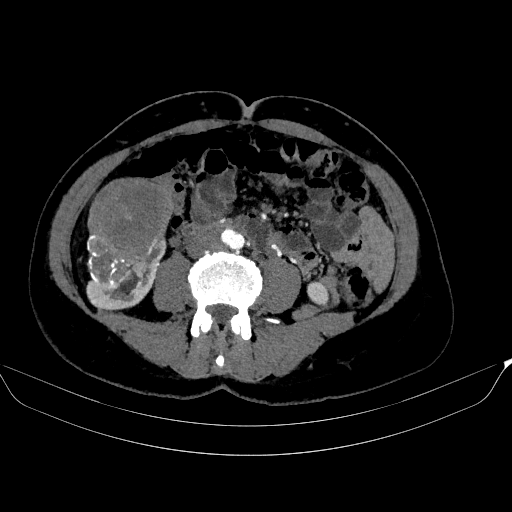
Picture 1: Axial slice of an arterial-phase CT, soft-tissue window (W 300, L 70).
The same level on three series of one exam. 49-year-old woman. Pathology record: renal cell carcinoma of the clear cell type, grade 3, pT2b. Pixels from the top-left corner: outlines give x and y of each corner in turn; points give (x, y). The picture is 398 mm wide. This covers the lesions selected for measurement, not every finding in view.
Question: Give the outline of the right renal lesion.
Answer: <outline>91 235 99 237 107 242 116 255 128 264 130 275 126 281 109 285 101 284 94 280 88 266 89 254 87 242</outline>, 4.5 cm in long axis, mean 65 HU.
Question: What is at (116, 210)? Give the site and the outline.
Answer: Tumor in the right kidney, 6.9 × 6.5 cm, mean 45 HU; <outline>132 178 153 183 164 188 171 200 170 215 158 245 151 253 135 260 121 257 106 239 91 233 88 227 88 212 92 202 105 185 115 179</outline>.
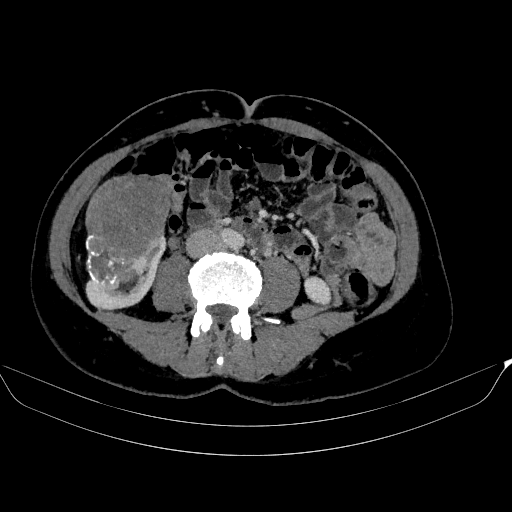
Picture 2: Axial slice of a contrast-enhanced CT (venous phase), soft-tissue window (W 300, L 70).
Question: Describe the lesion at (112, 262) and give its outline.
Answer: Right renal lesion, 4.7 × 3.1 cm, about 65 HU; <outline>88 236 93 236 125 252 131 263 132 278 127 281 102 284 93 280 86 264 86 242</outline>.
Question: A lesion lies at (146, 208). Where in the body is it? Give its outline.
Answer: Tumor in the right kidney, 6.9 × 6.1 cm, mean 45 HU; <outline>131 176 147 179 162 186 167 193 169 206 164 225 158 237 145 249 127 251 90 233 86 227 87 204 97 187 110 178</outline>.
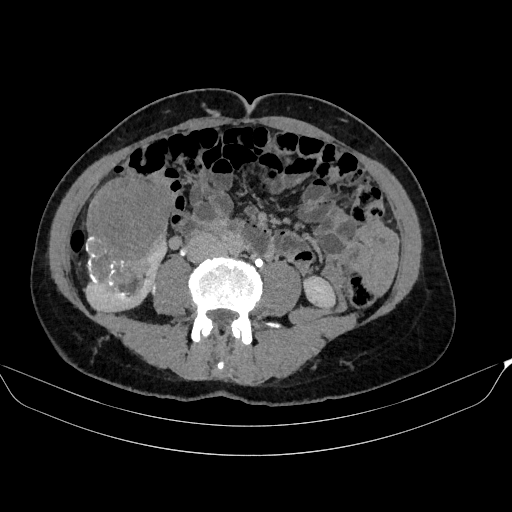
Picture 3: Delayed-phase CT, axial slice, soft-tissue window (W 350, L 50).
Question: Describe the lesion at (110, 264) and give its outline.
Answer: Right renal lesion, 4.8 × 2.8 cm, about 65 HU; <outline>92 236 98 238 118 257 131 265 135 273 134 280 112 289 104 288 93 282 90 277 87 265 89 256 86 251 86 243 88 237</outline>.
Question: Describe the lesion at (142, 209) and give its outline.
Answer: Tumor in the right kidney, 6.8 cm in long axis, mean 40 HU; <outline>119 178 138 178 157 184 165 190 170 202 166 229 161 240 147 257 133 263 122 258 89 232 87 226 88 208 95 194 108 182</outline>.
Mean attenuation of the tumor in the right kidney: 45 HU on picture 1 (arterial phase), 45 HU on picture 2 (venous phase) and 40 HU on picture 3 (delayed phase).